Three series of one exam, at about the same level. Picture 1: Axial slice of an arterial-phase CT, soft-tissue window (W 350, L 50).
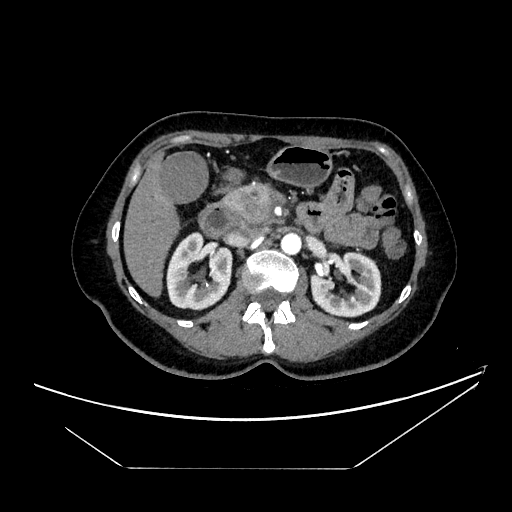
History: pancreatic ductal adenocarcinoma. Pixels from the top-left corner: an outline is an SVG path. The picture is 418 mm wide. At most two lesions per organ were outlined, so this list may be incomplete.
A pancreatic head mass is seen (3.9 cm in long axis, mean 85 HU); outline M256 184H264L269 187L270 191V207L264 218L258 222L250 223L246 222L240 214L228 209L224 203V196L234 190Z.
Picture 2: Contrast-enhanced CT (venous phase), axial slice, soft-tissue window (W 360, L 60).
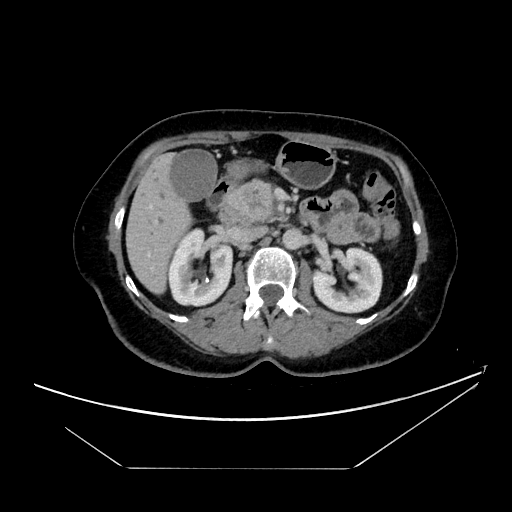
The picture shows a pancreatic head mass, 3.6 cm in long axis, averaging 95 HU; outline M252 180L262 181L270 187L271 193L269 199V210L267 216L263 219H252L234 209L229 204L228 200L231 192Z.
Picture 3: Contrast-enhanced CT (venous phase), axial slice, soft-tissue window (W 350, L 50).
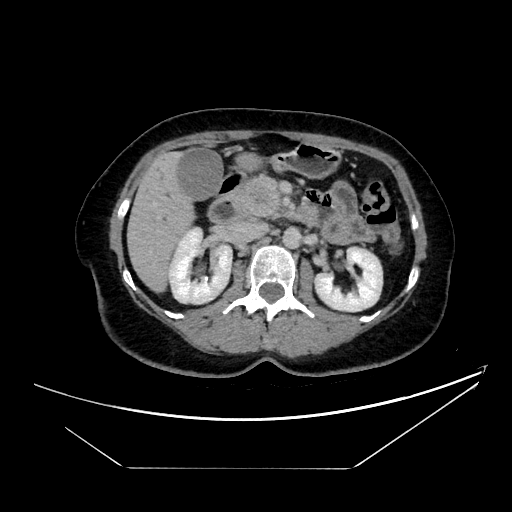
A pancreatic head mass is seen (3.2 × 2.9 cm, averaging 85 HU); outline M263 176L270 178L273 180L275 185V191L277 197V203L275 208L272 211L266 213L258 212L243 201L241 195L242 189L246 184Z.
The pancreatic head mass measures 85 HU on picture 1 (arterial phase), 95 HU on picture 2 (venous phase) and 85 HU on picture 3 (venous phase).